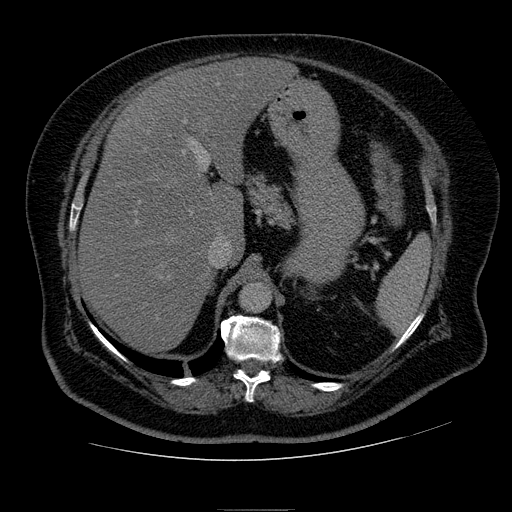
Picture 1: Contrast-enhanced CT, axial slice, soft-tissue window (W 450, L 110).
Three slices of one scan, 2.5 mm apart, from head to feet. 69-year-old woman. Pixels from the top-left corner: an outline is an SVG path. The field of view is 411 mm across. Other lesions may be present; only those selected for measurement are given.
The outer part of the left adrenal mass is seen (1.9 × 0.8 cm); outline M300 289H308L319 293L321 297L320 299L317 300L309 299L303 297L300 294Z.
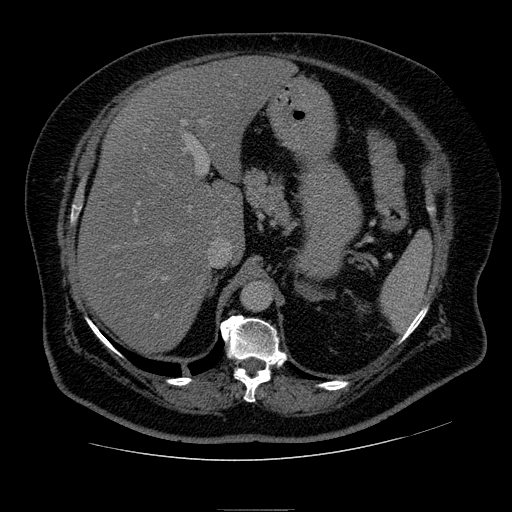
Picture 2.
The picture shows a left adrenal mass, 2.6 cm in long axis, mean 25 HU; outline M298 280L307 281L320 288L323 293V297L321 299L316 300L305 298L295 290L294 287L295 281Z. The edge of the left renal mass is seen (1.9 × 1.2 cm); outline M359 300H364L368 303L370 311L363 321L359 322L357 317L356 307Z.
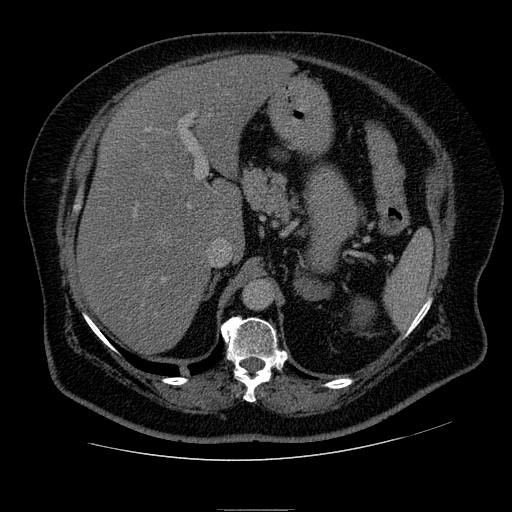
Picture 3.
Left adrenal mass: 3.1 × 2.0 cm, averaging 25 HU; outline M297 271L303 272L318 278L326 290V295L323 299L310 300L302 298L295 291L293 285L294 273Z. Edge of the left renal mass: 2.7 cm in long axis; outline M359 296L366 297L370 299L376 308V313L372 323L366 328L361 329H357L352 326L351 318L352 304L354 300Z.